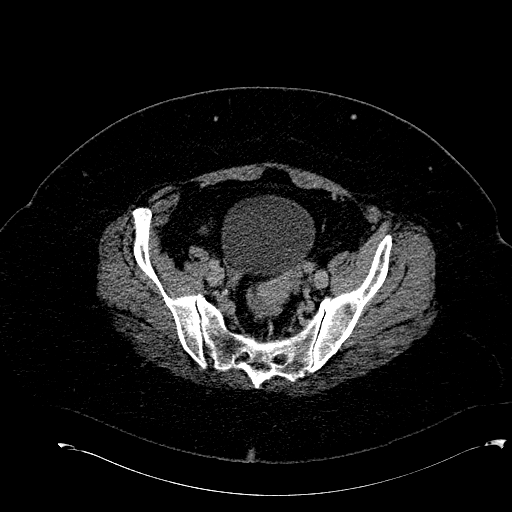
CT, axial slice, soft-tissue window (W 300, L 70).
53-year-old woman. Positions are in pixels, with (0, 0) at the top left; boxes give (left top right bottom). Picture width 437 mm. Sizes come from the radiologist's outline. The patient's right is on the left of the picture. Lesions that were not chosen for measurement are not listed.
The outlined region in the uterus is seen (19 mm in long axis, averaging 65 HU); box (262 282 283 299).